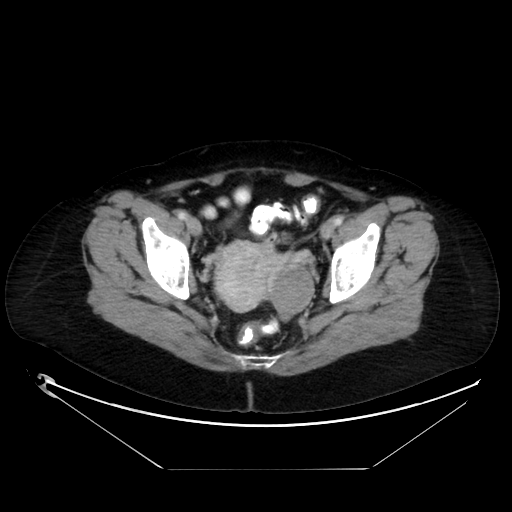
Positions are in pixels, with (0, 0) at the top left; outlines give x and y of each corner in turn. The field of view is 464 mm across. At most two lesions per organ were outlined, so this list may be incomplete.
FINDINGS: A tumor in the uterus is seen (3.6 × 1.9 cm); <outline>254 251 259 253 260 261 254 274 254 285 251 289 247 289 237 285 234 280 234 276 241 255 245 252</outline>.
IMPRESSION: Tissue diagnosis of the tumor in the uterus: endometrioid endometrial carcinoma.
Contrast-enhanced CT, axial slice, soft-tissue window (W 350, L 50).